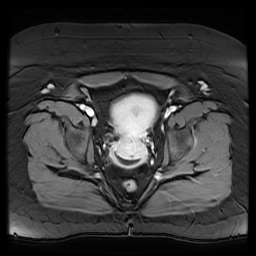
Post-contrast fat-suppressed T1-weighted MRI, axial slice.
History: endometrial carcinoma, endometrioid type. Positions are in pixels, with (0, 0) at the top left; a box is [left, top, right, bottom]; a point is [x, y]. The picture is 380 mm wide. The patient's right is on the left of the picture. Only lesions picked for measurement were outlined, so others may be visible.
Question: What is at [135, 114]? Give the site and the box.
Answer: Outer part of the endometrial mass, 21 mm in long axis; box [131, 104, 141, 117].